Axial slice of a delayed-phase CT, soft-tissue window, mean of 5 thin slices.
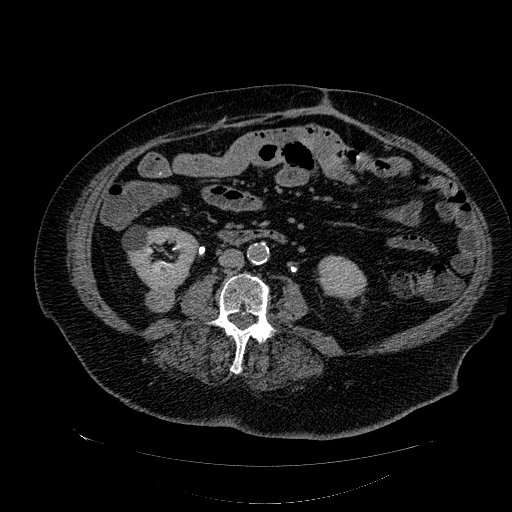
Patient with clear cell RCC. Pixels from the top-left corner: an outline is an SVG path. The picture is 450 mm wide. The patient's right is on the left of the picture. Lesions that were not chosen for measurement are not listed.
- Tumor in the right kidney: 28 mm in long axis; outline M157 286H167L172 289L174 294V300L172 306L168 311L158 313L147 309L145 303V297L149 289Z